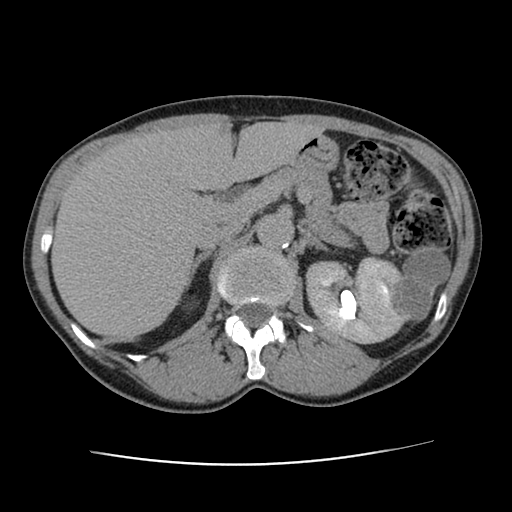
Picture 1: Axial slice of a contrast-enhanced CT (delayed phase), soft-tissue window.
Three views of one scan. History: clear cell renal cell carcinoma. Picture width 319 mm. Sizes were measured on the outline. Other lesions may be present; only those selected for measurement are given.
- Tumor in the left kidney: 49 mm in long axis
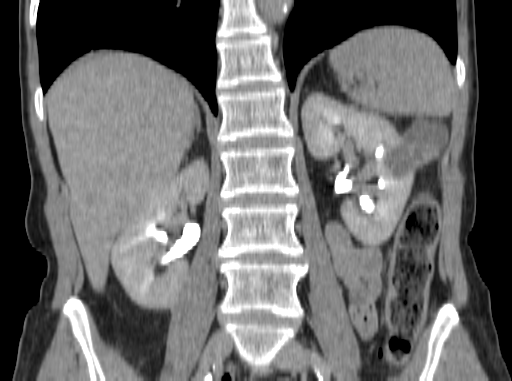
Picture 2: Coronal reformat of a contrast-enhanced CT (delayed phase), soft-tissue window (W 400, L 50).
- Tumor in the left kidney: 48 mm in long axis
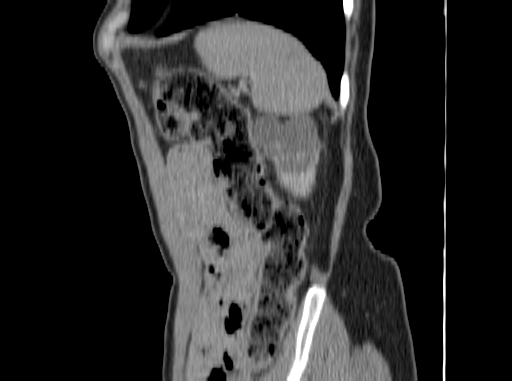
Picture 3: Sagittal reformat of a contrast-enhanced CT (delayed phase), soft-tissue window.
- Tumor in the left kidney: 47 × 40 mm
In three dimensions the tumor in the left kidney is 49 × 29 × 42 mm (long axis, short axis, height), with a volume near 31 mL.